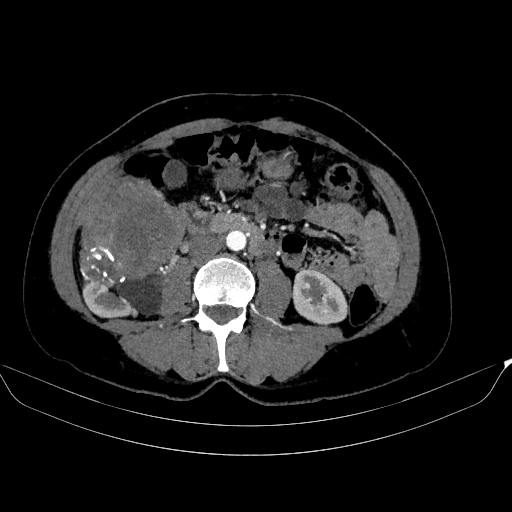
Picture 1: Axial slice of an arterial-phase CT, soft-tissue window (W 300, L 70).
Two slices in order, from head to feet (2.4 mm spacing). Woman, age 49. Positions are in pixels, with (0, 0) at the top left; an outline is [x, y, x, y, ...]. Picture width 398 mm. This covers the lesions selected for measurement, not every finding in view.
| Finding | Details | Position |
|---|---|---|
| Lesion in the right kidney | 38 mm in long axis, averaging 70 HU | outline [92, 246, 100, 246, 109, 251, 119, 263, 124, 272, 124, 279, 111, 286, 89, 280, 82, 276, 80, 271, 81, 258] |
| Right renal mass | 79 mm in long axis, mean 40 HU | outline [124, 177, 135, 177, 150, 184, 179, 212, 184, 224, 182, 237, 172, 257, 153, 271, 135, 277, 128, 275, 115, 256, 91, 239, 85, 230, 86, 213, 95, 196, 112, 181] |
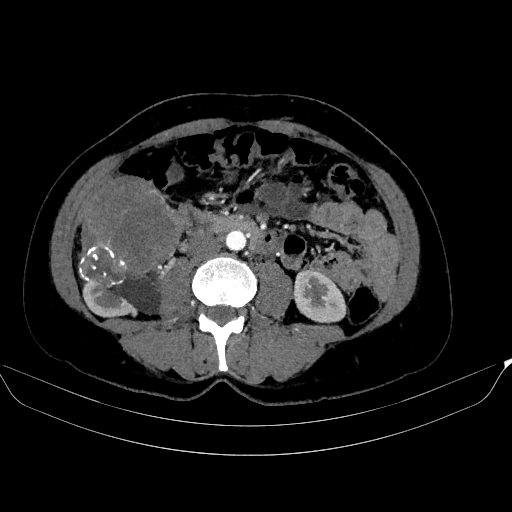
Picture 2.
| Finding | Details | Position |
|---|---|---|
| Lesion in the right kidney | 39 × 30 mm, about 60 HU | outline [97, 244, 107, 247, 117, 255, 125, 267, 125, 277, 122, 282, 110, 286, 86, 280, 81, 277, 78, 271, 78, 265, 85, 250] |
| Right renal mass | 78 × 73 mm, about 40 HU | outline [125, 176, 135, 176, 150, 182, 181, 222, 178, 242, 170, 257, 154, 268, 135, 275, 130, 274, 120, 257, 91, 235, 85, 224, 86, 211, 96, 192, 109, 181] |
Tissue diagnosis of the right renal mass: clear cell renal cell carcinoma.